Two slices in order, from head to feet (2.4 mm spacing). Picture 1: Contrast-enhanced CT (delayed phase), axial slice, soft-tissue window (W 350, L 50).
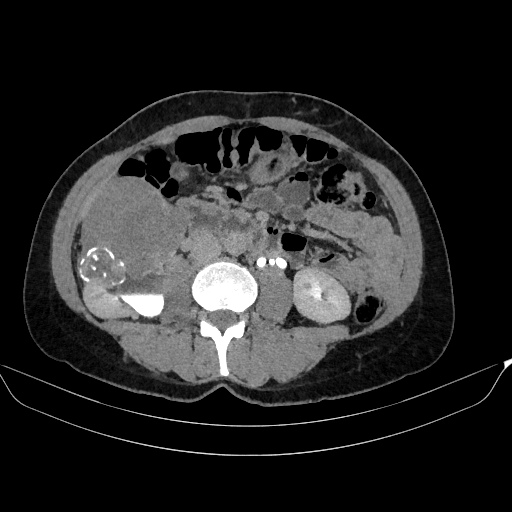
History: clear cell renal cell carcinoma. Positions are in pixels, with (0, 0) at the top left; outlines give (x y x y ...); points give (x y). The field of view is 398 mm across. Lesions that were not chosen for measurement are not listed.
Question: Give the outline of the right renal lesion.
Answer: Outline (98 245 103 246 122 262 125 272 125 278 122 283 113 287 95 285 81 278 79 272 80 262 84 253 91 247), 3.8 cm in long axis, mean 70 HU.
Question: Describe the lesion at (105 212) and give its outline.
Answer: Right renal mass, 8.1 cm in long axis, averaging 45 HU; outline (133 177 150 184 183 214 185 222 184 233 174 251 164 263 140 278 132 278 123 262 91 237 84 224 85 209 90 198 103 185 115 178).
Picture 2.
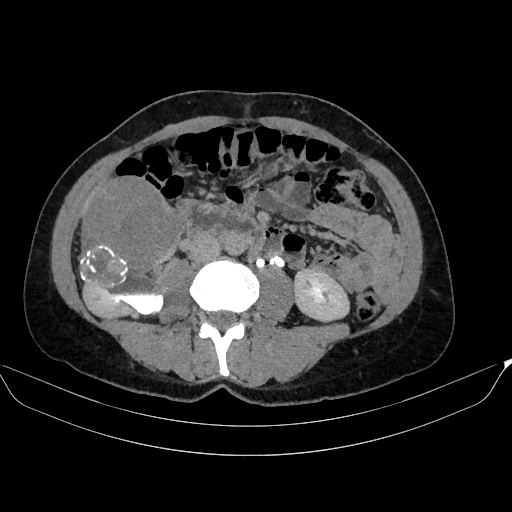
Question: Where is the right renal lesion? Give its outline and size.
Answer: Outline (94 245 101 245 107 247 125 263 127 275 124 282 116 286 103 287 85 281 81 277 79 270 80 260 83 251), 4.0 cm in long axis, mean 70 HU.
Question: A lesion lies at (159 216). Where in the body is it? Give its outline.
Answer: Right renal mass, 8.0 × 7.0 cm, averaging 45 HU; outline (122 176 150 182 183 218 183 231 174 249 161 263 139 277 132 277 125 261 90 235 84 223 84 212 90 197 105 182).